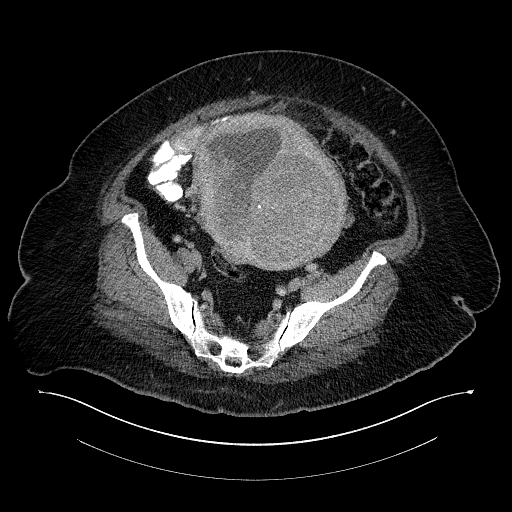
Axial slice of a contrast-enhanced CT, soft-tissue window.
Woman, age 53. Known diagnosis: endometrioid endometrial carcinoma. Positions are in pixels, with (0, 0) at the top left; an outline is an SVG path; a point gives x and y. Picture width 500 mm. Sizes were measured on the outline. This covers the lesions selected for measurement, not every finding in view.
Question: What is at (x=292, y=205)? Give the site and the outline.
Answer: Uterus with the tumor inside it, 165 × 140 mm; outline M265 115L285 118L301 127L333 163L344 185L345 220L335 243L318 257L292 268L269 269L228 259L205 229L201 215L200 150L204 136L213 127L240 116Z.